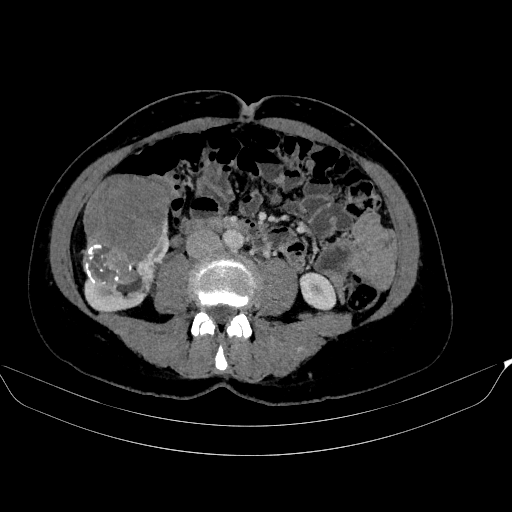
Picture 1: Axial slice of a venous-phase CT, soft-tissue window (W 300, L 70).
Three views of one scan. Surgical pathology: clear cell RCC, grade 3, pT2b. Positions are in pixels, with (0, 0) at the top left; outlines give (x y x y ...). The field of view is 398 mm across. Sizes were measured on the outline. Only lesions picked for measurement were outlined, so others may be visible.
FINDINGS:
1. The picture shows a right renal lesion, 49 × 32 mm; outline (94 240 125 254 135 269 137 276 135 282 106 287 90 280 83 262 86 242).
2. A tumor in the right kidney is seen (70 × 68 mm); outline (109 177 140 177 160 186 166 193 167 227 163 237 148 255 132 257 86 233 85 208 97 187).
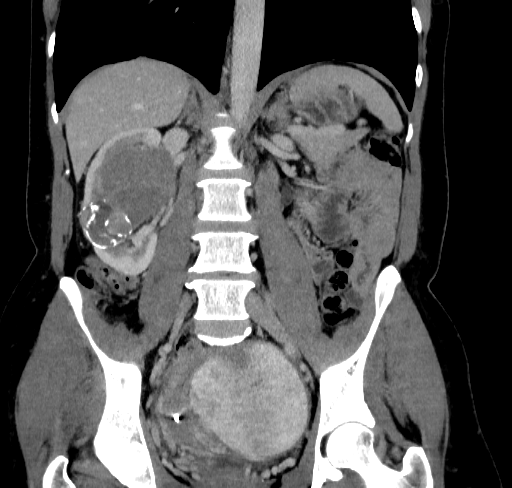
Picture 2: Contrast-enhanced CT (venous phase), coronal reformat, soft-tissue window.
FINDINGS:
1. The picture shows a right renal lesion, 48 mm in long axis; outline (92 198 107 199 127 216 135 235 120 245 98 248 85 237 78 212).
2. The picture shows a tumor in the right kidney, 66 × 61 mm; outline (133 144 160 147 172 154 175 162 174 183 167 200 144 220 130 217 96 192 100 164 113 148).
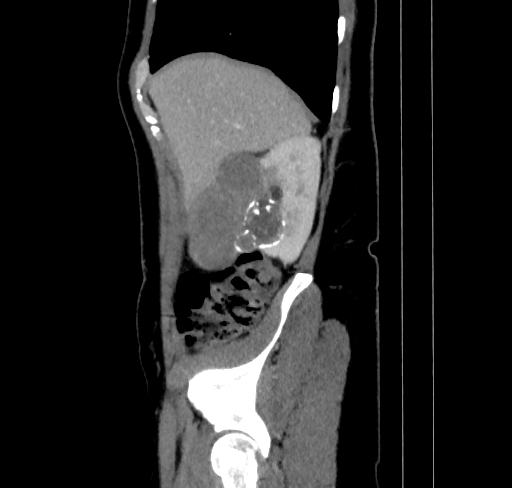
Picture 3: Contrast-enhanced CT (venous phase), sagittal reformat, soft-tissue window (W 300, L 70).
FINDINGS:
1. Tumor in the right kidney: 98 mm in long axis; outline (229 154 251 154 263 164 267 192 249 202 240 224 241 229 233 243 237 254 232 263 219 269 200 268 189 253 186 210 214 174 217 162).
2. A right renal lesion is seen (49 mm in long axis); outline (255 199 273 199 279 204 282 212 282 220 285 226 283 237 275 245 266 248 255 248 249 252 238 251 235 242 243 229 242 223 247 207).
In three dimensions the right renal lesion is 49 × 32 × 43 mm (long axis, short axis, height), with a volume near 33 mL.